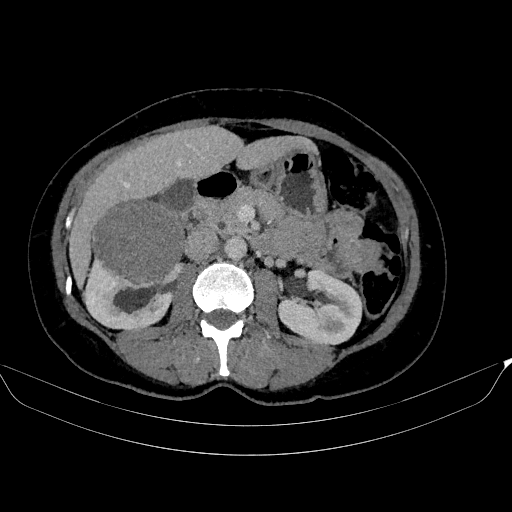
Picture 1: Contrast-enhanced CT (venous phase), axial slice, soft-tissue window.
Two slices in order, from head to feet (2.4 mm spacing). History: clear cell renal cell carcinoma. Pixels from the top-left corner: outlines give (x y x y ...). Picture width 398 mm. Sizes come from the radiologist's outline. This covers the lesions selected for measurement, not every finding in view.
- Tumor in the right kidney: 7.2 cm in long axis; outline (132 199 146 200 165 205 176 212 183 231 183 246 178 261 168 273 155 279 132 281 114 276 100 266 94 254 92 233 99 215 113 205)
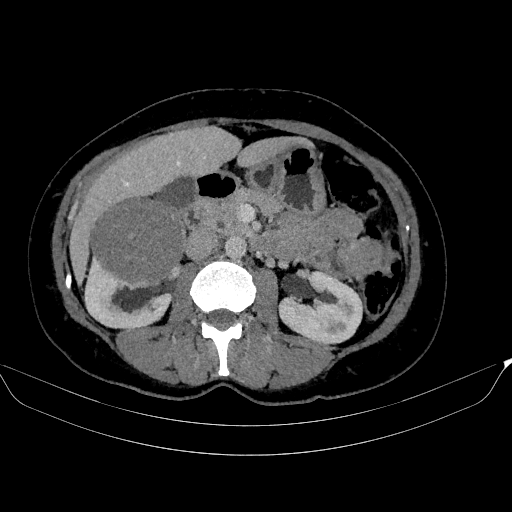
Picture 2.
- Tumor in the right kidney: 7.5 × 6.9 cm; outline (130 197 164 202 178 211 184 229 184 248 176 267 164 277 129 283 110 275 99 266 92 253 90 232 95 217 113 203)